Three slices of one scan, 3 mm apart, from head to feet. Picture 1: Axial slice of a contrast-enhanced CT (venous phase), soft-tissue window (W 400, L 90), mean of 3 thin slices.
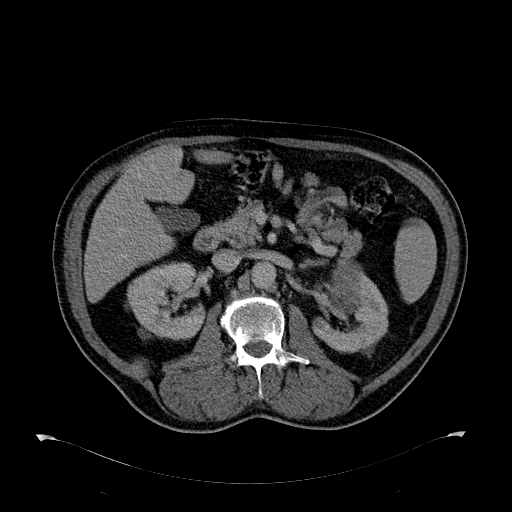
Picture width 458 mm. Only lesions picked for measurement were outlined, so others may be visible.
- Outer part of the tumor in the left kidney: 3.2 × 3.0 cm
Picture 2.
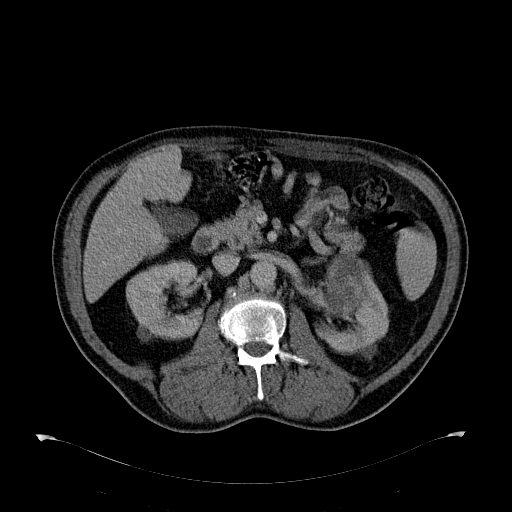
- Outer part of the tumor in the left kidney: 4.8 × 4.1 cm
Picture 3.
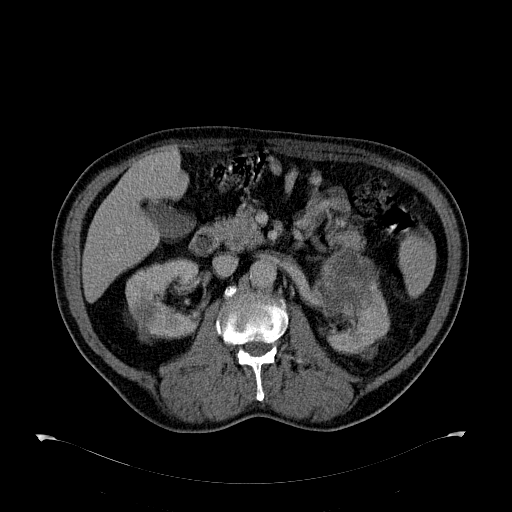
- Tumor in the left kidney: 5.8 cm in long axis, mean 30 HU
Pathology of the tumor in the left kidney: clear cell RCC.